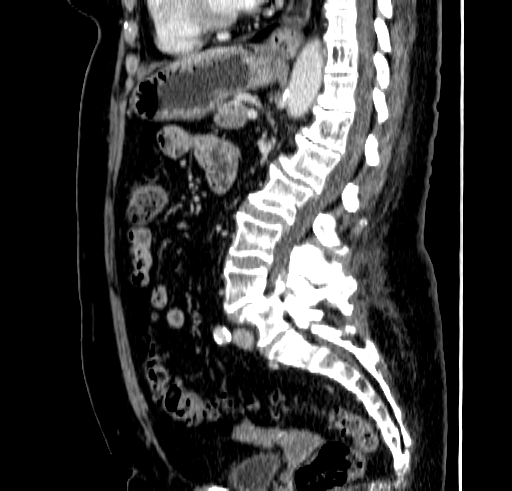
Venous-phase CT, sagittal reformat, soft-tissue window (W 300, L 70).
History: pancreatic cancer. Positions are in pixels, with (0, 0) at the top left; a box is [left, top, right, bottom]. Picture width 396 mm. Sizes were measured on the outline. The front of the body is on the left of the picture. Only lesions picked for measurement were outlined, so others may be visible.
- Tumor in the pancreas: 26 mm in long axis, mean 80 HU; box [214, 103, 247, 128]